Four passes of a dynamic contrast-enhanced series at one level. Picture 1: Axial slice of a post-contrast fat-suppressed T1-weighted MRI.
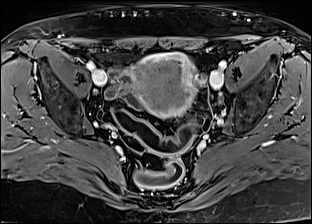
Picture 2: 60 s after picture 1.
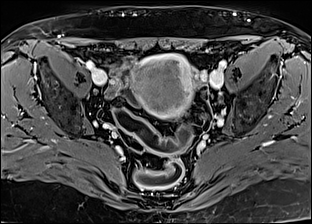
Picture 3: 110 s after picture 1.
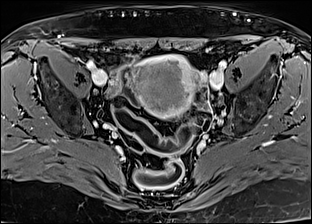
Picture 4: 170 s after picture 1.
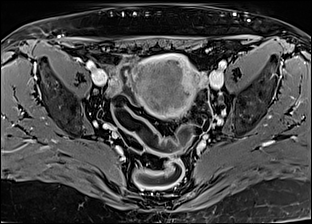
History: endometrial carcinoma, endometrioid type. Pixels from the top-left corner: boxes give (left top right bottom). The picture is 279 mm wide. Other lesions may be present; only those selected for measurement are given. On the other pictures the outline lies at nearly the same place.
| Finding | Details | Position |
|---|---|---|
| Uterus (wall and tumor together) | 61 × 59 mm | box (132 53 198 119) |
| Left pelvic lymph node | 11 × 5 mm | box (218 93 223 104) |